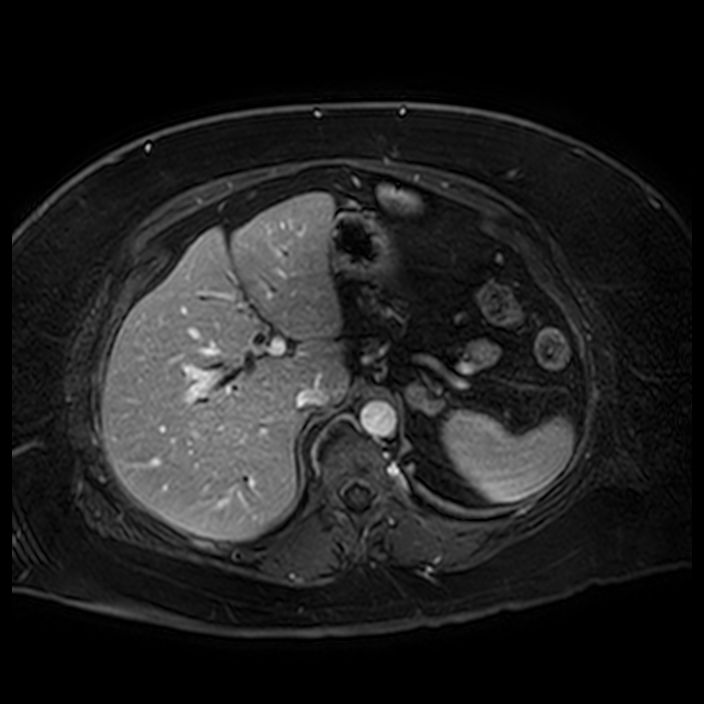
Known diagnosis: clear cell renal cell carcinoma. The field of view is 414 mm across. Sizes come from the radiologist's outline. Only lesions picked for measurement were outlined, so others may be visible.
- Lesion in the left adrenal gland: 15 × 14 mm
Post-contrast fat-suppressed T1-weighted MRI, axial slice.